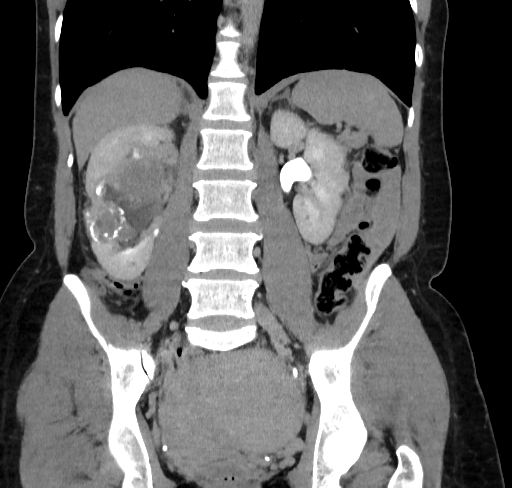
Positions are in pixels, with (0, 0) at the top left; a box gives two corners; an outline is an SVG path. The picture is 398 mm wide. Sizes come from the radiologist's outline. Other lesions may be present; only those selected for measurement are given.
FINDINGS:
1. The picture shows a lesion in the right kidney, 43 × 33 mm, about 75 HU; outline M99 202H113L123 210L125 220L134 228L135 235L132 238L117 243H98L92 237L85 218L88 207Z.
2. The edge of the tumor in the right kidney (part 1 of 2) is seen (6 × 3 mm); box x1=133 y1=204 x2=140 y2=207.
3. Edge of the tumor in the right kidney (part 2 of 2): 43 × 37 mm; outline M140 154H157L164 158L162 159V173L164 179L161 190L155 197L149 200L135 201L121 192L114 180V168L132 156Z.
Coronal reformat of a contrast-enhanced CT (delayed phase), soft-tissue window (W 350, L 50).